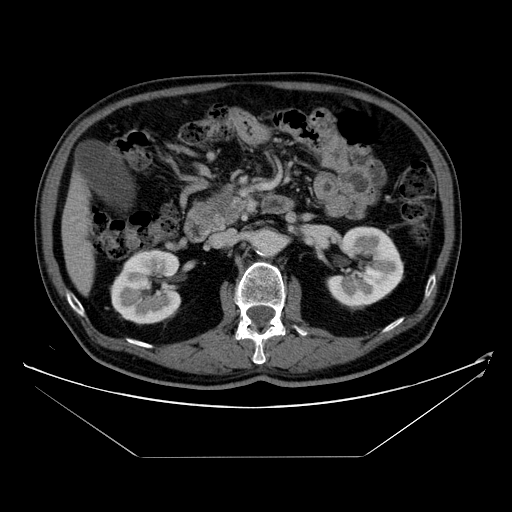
Picture 1: Contrast-enhanced CT, axial slice, soft-tissue window (W 400, L 90).
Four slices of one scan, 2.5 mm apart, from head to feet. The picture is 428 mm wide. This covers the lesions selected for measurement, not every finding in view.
- Tumor in the head of the pancreas: 38 × 26 mm, about 60 HU
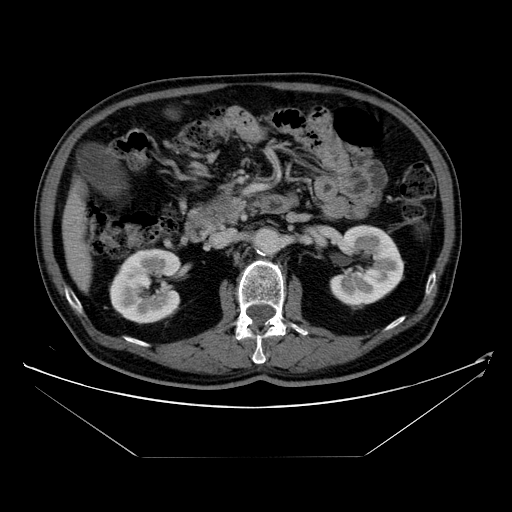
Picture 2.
- Tumor in the head of the pancreas: 35 × 22 mm, about 60 HU
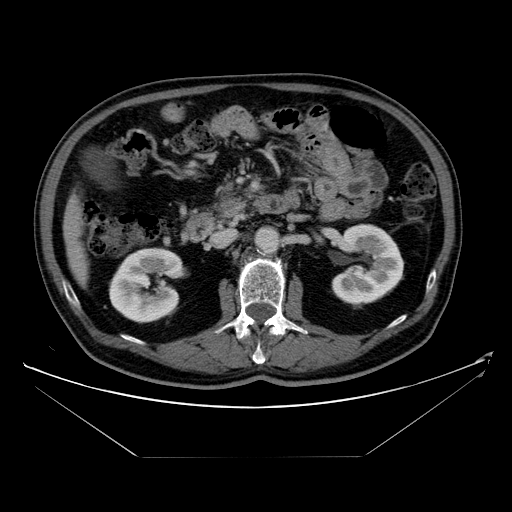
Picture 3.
- Tumor in the head of the pancreas: 25 × 15 mm, about 70 HU
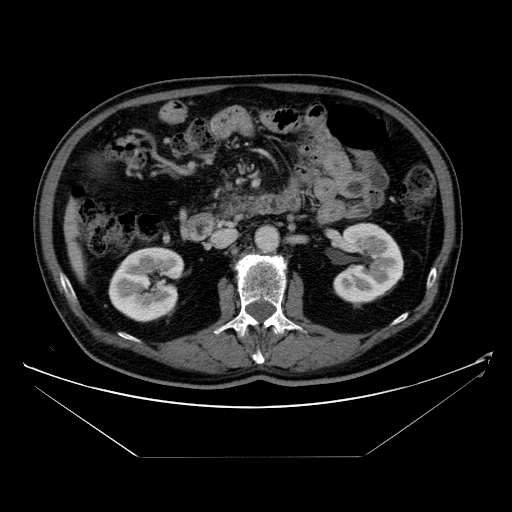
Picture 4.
- Edge of the tumor in the head of the pancreas: 14 mm in long axis
Tissue diagnosis of the tumor in the head of the pancreas: pancreatic ductal adenocarcinoma.